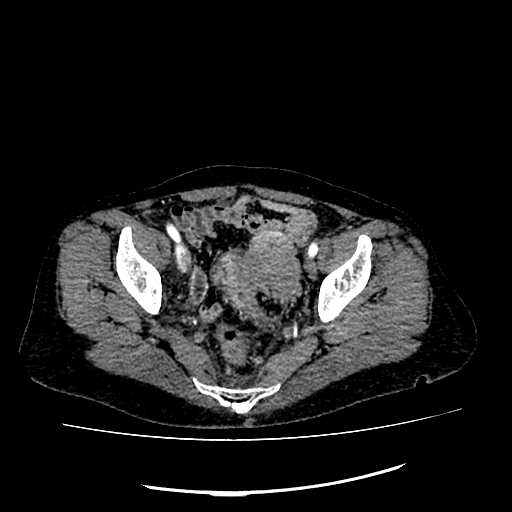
Picture 1: Axial slice of a contrast-enhanced CT, soft-tissue window.
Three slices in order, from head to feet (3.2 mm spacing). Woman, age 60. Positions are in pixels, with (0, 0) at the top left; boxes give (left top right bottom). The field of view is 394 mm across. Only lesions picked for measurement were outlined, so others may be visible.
[{"finding": "mass in the pelvis", "details": "55 mm in long axis", "box": "(234 253 300 302)"}]
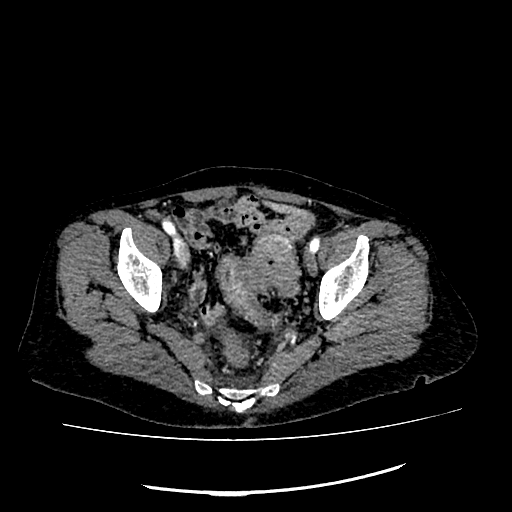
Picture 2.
[{"finding": "edge of the mass in the pelvis", "details": "30 × 26 mm", "box": "(238 257 273 293)"}]
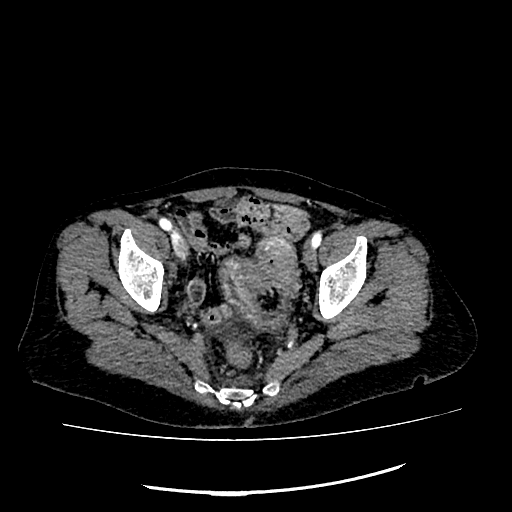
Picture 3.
[{"finding": "edge of the mass in the pelvis", "details": "26 × 23 mm", "box": "(241 264 273 292)"}]